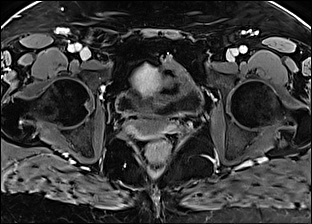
Axial slice of a post-contrast fat-suppressed T1-weighted MRI.
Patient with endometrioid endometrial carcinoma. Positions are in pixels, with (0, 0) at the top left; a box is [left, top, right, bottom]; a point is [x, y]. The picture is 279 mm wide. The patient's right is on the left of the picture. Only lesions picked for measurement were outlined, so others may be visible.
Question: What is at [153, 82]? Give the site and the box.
Answer: Outer part of the uterus (part 1 of 2), 32 mm in long axis; box [129, 63, 162, 98].
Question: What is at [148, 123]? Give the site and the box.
Answer: Outer part of the uterus (part 2 of 2), 30 × 14 mm; box [133, 120, 166, 135].